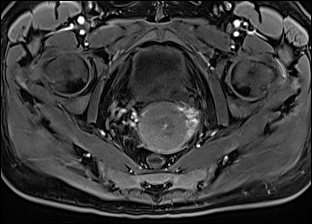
Picture 1: Post-contrast fat-suppressed T1-weighted MRI, oblique axial slice.
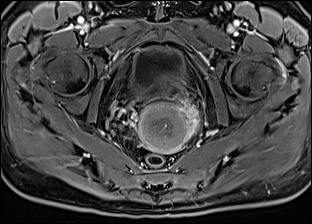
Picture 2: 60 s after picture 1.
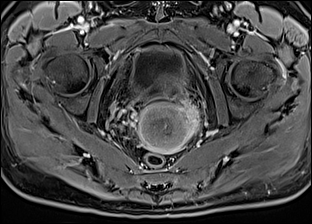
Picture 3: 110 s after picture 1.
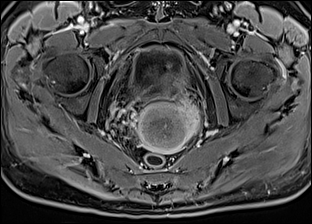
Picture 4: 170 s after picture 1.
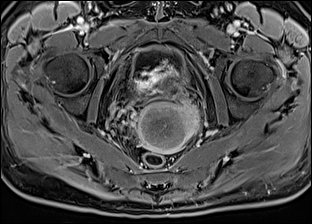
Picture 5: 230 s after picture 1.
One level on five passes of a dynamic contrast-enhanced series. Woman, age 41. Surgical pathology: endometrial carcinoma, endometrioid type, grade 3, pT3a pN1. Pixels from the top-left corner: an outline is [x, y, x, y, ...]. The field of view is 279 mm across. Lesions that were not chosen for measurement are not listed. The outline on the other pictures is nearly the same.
- Uterus (wall and tumor together): 5.3 cm in long axis; outline [156, 102, 169, 102, 184, 105, 193, 113, 193, 129, 177, 150, 171, 153, 162, 153, 143, 145, 138, 134, 137, 123, 141, 111, 147, 105]